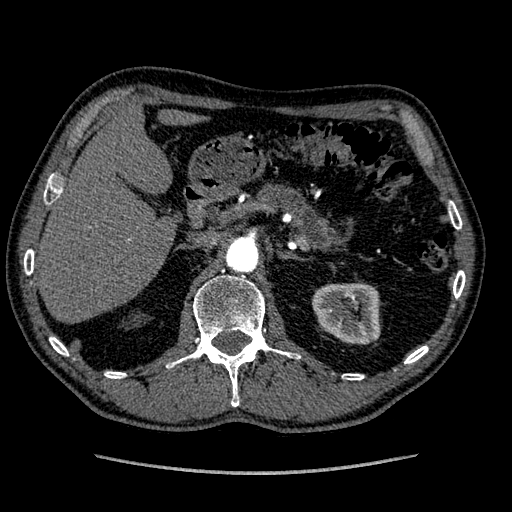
Picture 1: Axial slice of a CT, soft-tissue window (W 450, L 110). 360 mm wide.
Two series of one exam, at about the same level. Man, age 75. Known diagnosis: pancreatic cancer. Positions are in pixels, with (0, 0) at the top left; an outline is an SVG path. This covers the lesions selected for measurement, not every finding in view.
- Outlined region in the pancreas: 69 × 20 mm, averaging 40 HU; outline M268 184L295 189L320 216L335 226L339 235L337 249L331 252L320 250L299 230L291 215L274 205L260 201L257 196L258 190Z
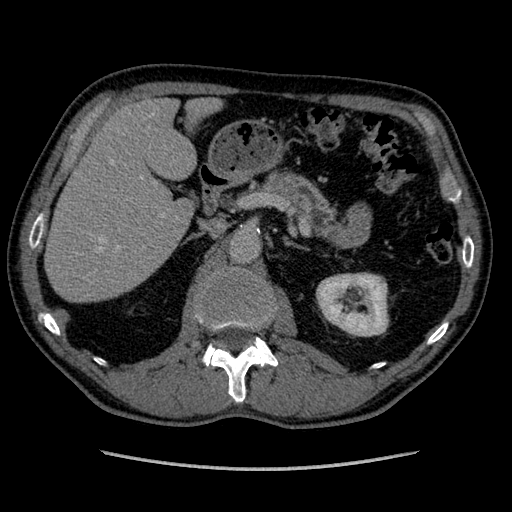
Picture 2: Axial slice of a CT, soft-tissue window (W 450, L 110). 357 mm wide.
- Outlined region in the pancreas: 60 × 18 mm, mean 60 HU; outline M275 172L294 174L317 188L335 213L337 222L334 234L326 236L320 234L303 209L283 194L273 191L270 186L271 174Z
Mean attenuation of the outlined region in the pancreas: 40 HU on picture 1 and 60 HU on picture 2.